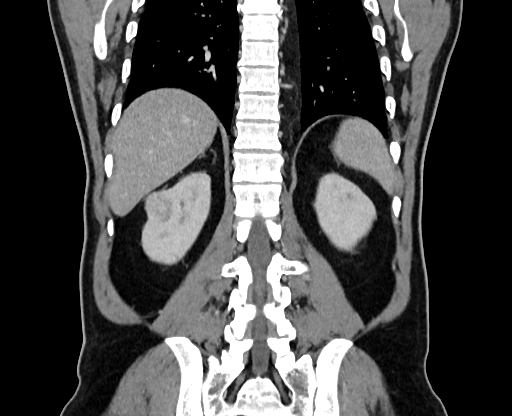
Coronal reformat of a venous-phase CT, soft-tissue window (W 350, L 50).
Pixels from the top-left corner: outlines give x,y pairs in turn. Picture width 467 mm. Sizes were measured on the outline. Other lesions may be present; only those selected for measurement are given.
- Right renal mass: 2.8 × 2.6 cm, mean 100 HU; outline (157,191,165,192,171,197,174,201,174,206,173,211,170,215,165,218,160,218,157,216,150,215,145,210,146,200,149,194,152,192)
Tissue diagnosis of the right renal mass: clear cell renal cell carcinoma.